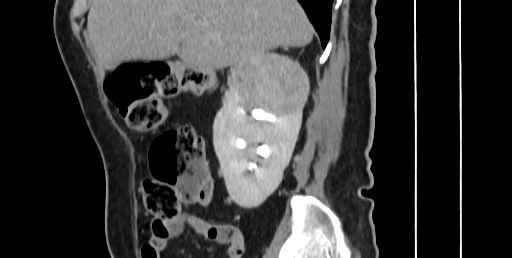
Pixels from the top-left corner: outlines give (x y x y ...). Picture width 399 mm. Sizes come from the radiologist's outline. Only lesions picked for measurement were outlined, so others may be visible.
FINDINGS: The picture shows a right renal mass, 66 × 46 mm, about 95 HU; outline (258 54 279 54 297 62 309 81 302 110 295 115 274 115 258 106 249 105 230 83 231 65).
IMPRESSION: Pathology of the right renal mass: clear cell RCC.
Contrast-enhanced CT (delayed phase), sagittal reformat, soft-tissue window (W 400, L 50).